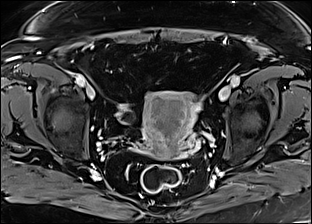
Picture 1: Post-contrast fat-suppressed T1-weighted MRI, axial slice.
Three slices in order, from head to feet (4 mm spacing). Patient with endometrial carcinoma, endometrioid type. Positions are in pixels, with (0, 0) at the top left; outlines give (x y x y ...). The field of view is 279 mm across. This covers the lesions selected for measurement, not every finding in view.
FINDINGS: A uterine tumor is seen (40 × 32 mm); outline (155 96 160 96 169 100 180 100 184 104 182 109 185 114 185 118 181 121 178 131 170 138 165 138 152 125 151 101).
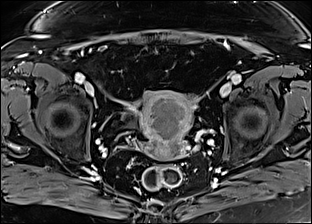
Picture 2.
FINDINGS: A uterine tumor is seen (39 × 33 mm); outline (161 97 176 100 185 106 185 117 180 122 179 131 168 140 161 139 150 124 150 109 154 99).
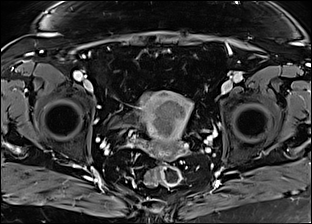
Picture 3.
FINDINGS: A uterine tumor is seen (35 × 28 mm); outline (158 100 172 100 185 108 184 118 176 122 169 136 163 137 158 135 151 123 154 118 154 105).